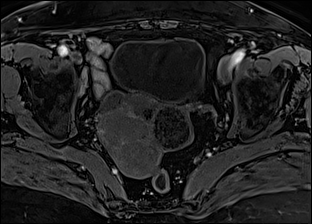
Picture 1: Post-contrast fat-suppressed T1-weighted MRI, axial slice.
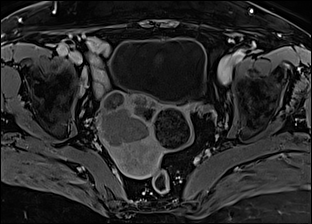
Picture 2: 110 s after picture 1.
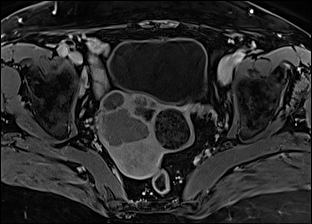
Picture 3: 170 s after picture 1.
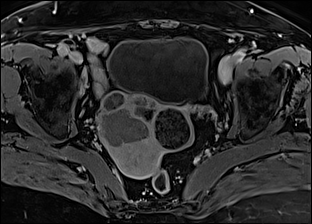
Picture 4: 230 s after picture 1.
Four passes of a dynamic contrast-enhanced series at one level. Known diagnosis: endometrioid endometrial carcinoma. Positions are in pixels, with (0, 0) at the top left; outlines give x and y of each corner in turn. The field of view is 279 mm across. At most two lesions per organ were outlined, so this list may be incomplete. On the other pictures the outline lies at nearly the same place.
The picture shows the tumor-bearing uterus, 9.0 × 7.2 cm; <outline>119 91 143 95 160 104 179 107 192 121 193 141 186 148 163 155 152 175 144 178 128 176 118 168 98 136 97 117 100 103 107 93</outline>.
Signal of the tumor-bearing uterus, relative to picture 1: 1.5× on picture 2, 1.5× on picture 3 and 1.5× on picture 4.